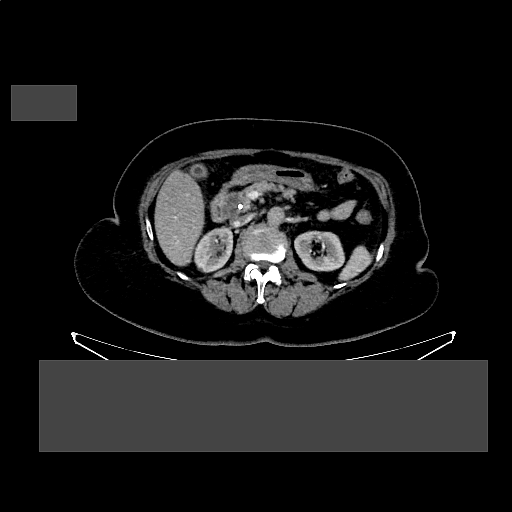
Picture 1: Axial slice of a contrast-enhanced CT, soft-tissue window (W 300, L 70), mean of 3 thin slices.
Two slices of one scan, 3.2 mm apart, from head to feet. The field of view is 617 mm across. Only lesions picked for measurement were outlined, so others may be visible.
Measured lesion:
- Pancreatic head mass: 3.5 × 2.2 cm
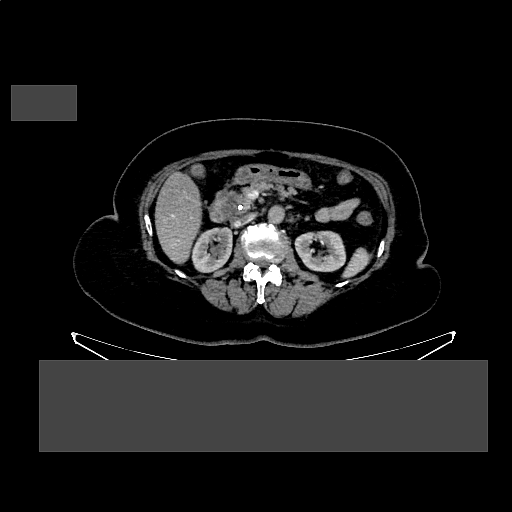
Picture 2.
- Pancreatic head mass: 3.3 × 1.9 cm
Pathology of the pancreatic head mass: ductal adenocarcinoma of the pancreas.